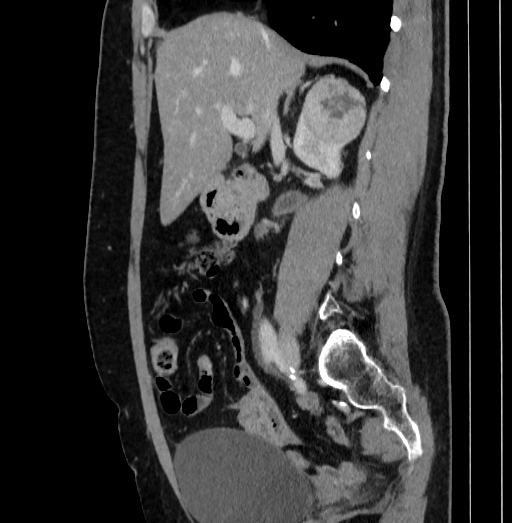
Venous-phase CT, sagittal reformat, soft-tissue window (W 350, L 50).
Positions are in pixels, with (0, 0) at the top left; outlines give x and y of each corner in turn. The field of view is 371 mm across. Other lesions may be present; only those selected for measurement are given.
The picture shows a right renal mass, 5.1 cm in long axis, averaging 75 HU; <outline>334 78 344 81 360 91 364 99 365 119 360 131 343 145 327 143 302 118 306 96 312 86 321 79</outline>.
Pathology of the right renal mass: clear cell RCC.